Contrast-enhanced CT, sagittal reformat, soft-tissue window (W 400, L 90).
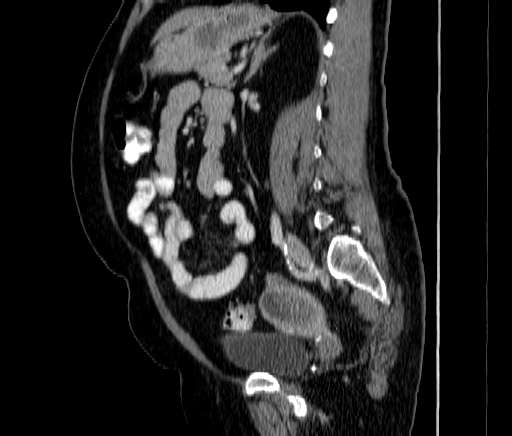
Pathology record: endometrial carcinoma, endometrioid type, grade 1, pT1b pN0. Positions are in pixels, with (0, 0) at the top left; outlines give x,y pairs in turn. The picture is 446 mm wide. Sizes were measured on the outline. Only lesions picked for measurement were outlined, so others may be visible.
The picture shows the uterus with the tumor inside it, 8.1 × 4.2 cm, about 70 HU; outline (273,287,295,287,304,290,322,306,330,331,337,336,340,343,319,343,317,335,290,335,279,331,266,320,260,306,261,295).